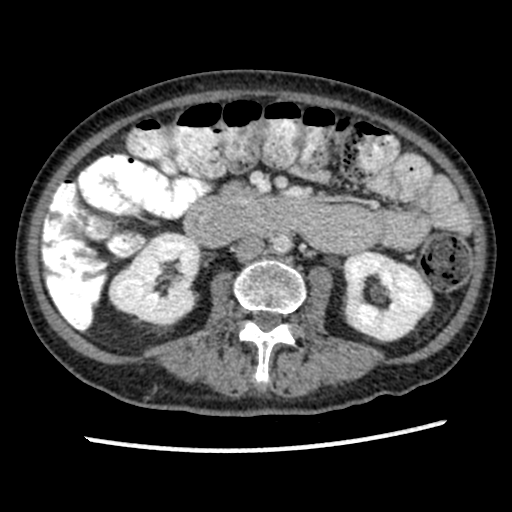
Picture 1: Contrast-enhanced CT, axial slice, soft-tissue window (W 350, L 50).
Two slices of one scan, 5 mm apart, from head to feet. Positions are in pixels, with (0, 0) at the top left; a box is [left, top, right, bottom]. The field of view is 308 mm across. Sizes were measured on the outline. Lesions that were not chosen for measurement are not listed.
- Mass in the head of the pancreas: 24 mm in long axis, mean 90 HU; box [221, 181, 259, 205]
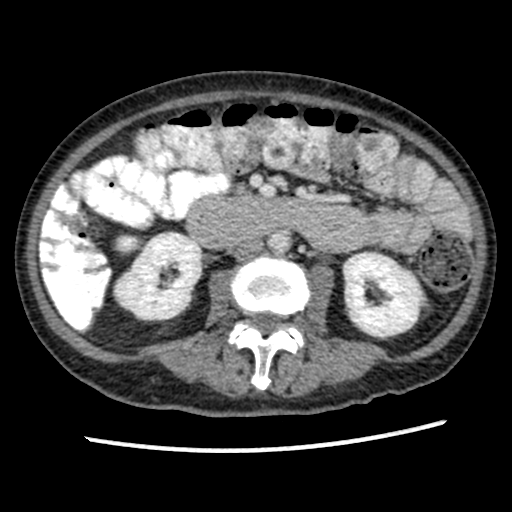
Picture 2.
- Edge of the mass in the head of the pancreas: 10 × 7 mm; box [233, 182, 247, 193]
The mass in the head of the pancreas proved to be ductal adenocarcinoma of the pancreas.